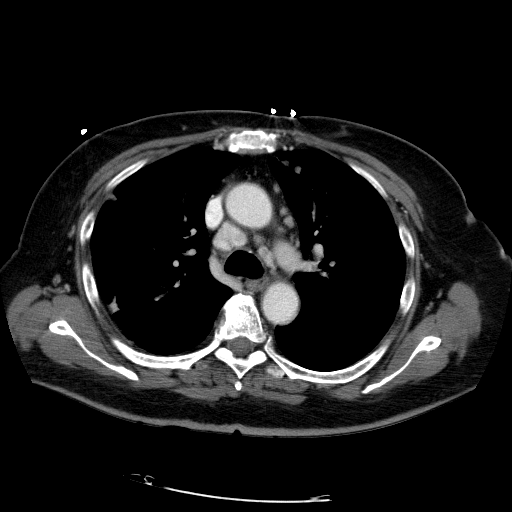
Picture 1: Axial slice of a contrast-enhanced CT through the chest, soft-tissue window, mean of 3 thin slices.
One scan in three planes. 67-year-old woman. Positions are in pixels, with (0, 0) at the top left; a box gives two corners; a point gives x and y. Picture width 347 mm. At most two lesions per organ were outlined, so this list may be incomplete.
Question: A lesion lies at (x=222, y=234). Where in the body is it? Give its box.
Answer: Mediastinal lymph node, 24 × 19 mm; box x1=212 y1=221 x2=246 y2=250.
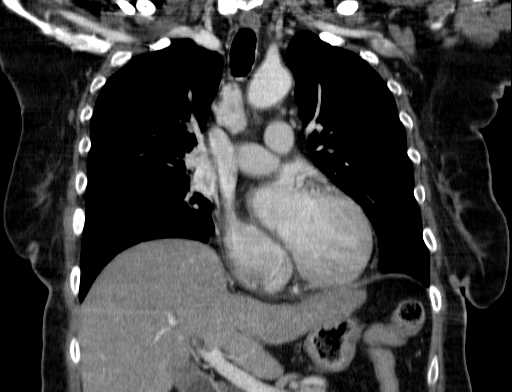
Picture 2: Contrast-enhanced CT, coronal reformat, soft-tissue window (W 400, L 90).
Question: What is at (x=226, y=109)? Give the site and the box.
Answer: Mediastinal lymph node, 21 mm in short axis; box x1=212 y1=83 x2=246 y2=135.
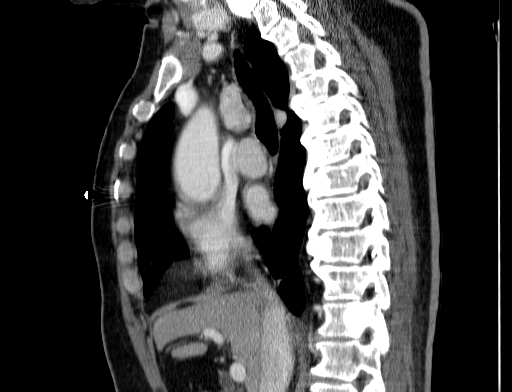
Picture 3: Sagittal reformat of a contrast-enhanced CT, soft-tissue window (W 400, L 90).
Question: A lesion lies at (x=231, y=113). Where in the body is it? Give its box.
Answer: Mediastinal lymph node, 20 mm in short axis; box x1=218 y1=83 x2=250 y2=132.
Over the whole scan the mediastinal lymph node measures 24 × 19 × 36 mm (long axis, short axis, height), about 7.9 mL.